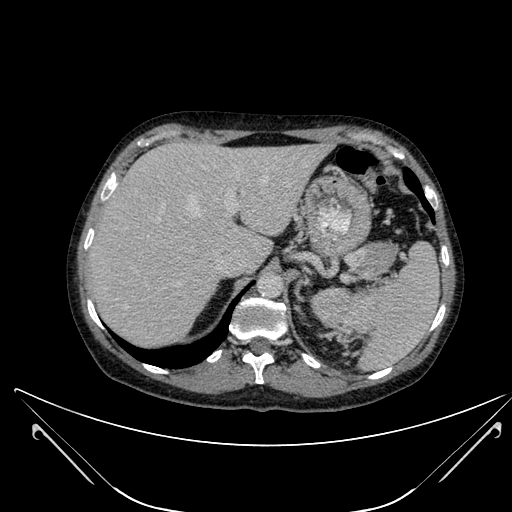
Picture 1: Axial slice of a venous-phase CT, soft-tissue window.
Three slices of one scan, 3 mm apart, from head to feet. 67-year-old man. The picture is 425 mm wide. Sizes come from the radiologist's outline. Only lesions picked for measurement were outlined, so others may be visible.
- Outer part of the tumor in the left kidney: 41 mm in long axis
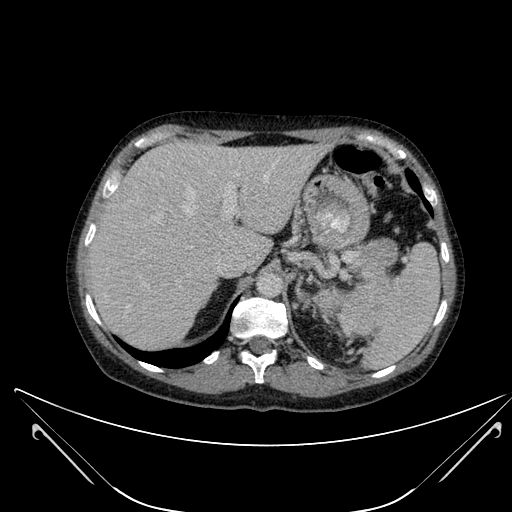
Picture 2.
- Outer part of the tumor in the left kidney: 64 × 39 mm
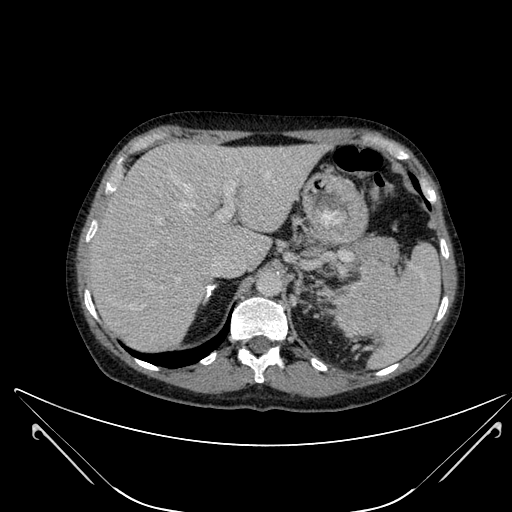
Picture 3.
- Tumor in the left kidney: 69 × 52 mm
Pathology of the tumor in the left kidney: renal cell carcinoma of the clear cell type.